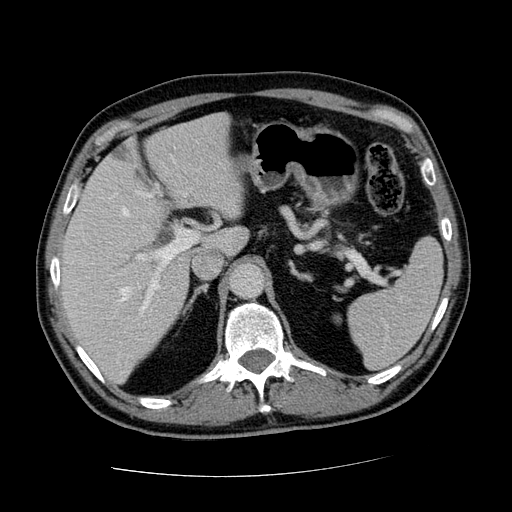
Picture 1: Axial slice of a CT, soft-tissue window (W 360, L 60).
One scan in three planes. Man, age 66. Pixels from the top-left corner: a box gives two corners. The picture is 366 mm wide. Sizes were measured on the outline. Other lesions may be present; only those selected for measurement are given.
- Lesion in the liver: 1.8 × 1.3 cm; box x1=111 y1=144 x2=134 y2=163
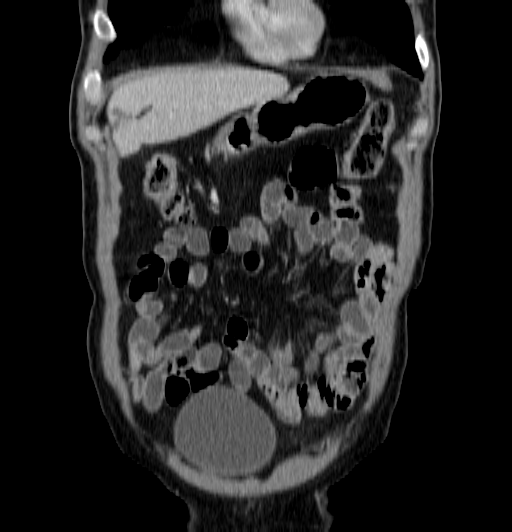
Picture 2: Coronal reformat of a CT, soft-tissue window.
- Lesion in the liver: 1.8 cm in long axis; box x1=110 y1=105 x2=133 y2=128
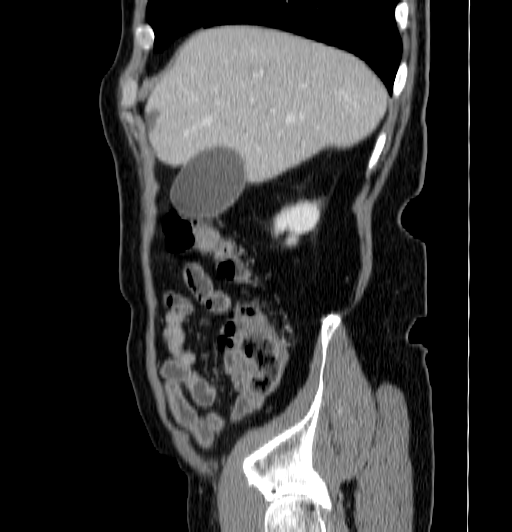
Picture 3: CT, sagittal reformat, soft-tissue window (W 360, L 60).
- Lesion in the liver: 1.7 × 1.1 cm; box x1=145 y1=105 x2=161 y2=128
Over the whole scan the lesion in the liver measures 1.8 × 1.3 cm across and 1.8 cm from top to bottom, about 1.8 mL.